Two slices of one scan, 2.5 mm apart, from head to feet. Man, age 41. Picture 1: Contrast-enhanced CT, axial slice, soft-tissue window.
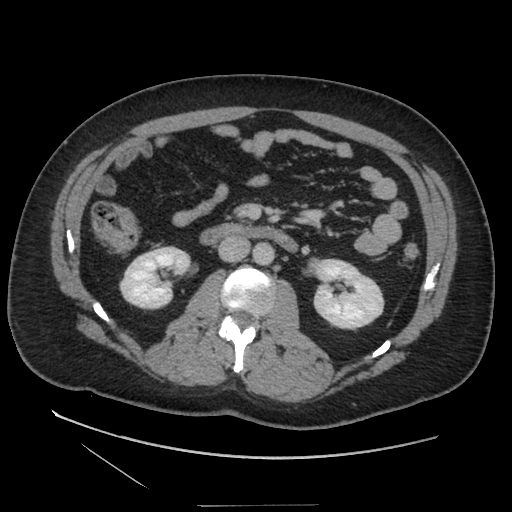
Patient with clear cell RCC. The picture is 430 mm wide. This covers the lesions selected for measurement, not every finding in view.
Selected for measurement:
- Edge of the mass in the left kidney: 13 × 8 mm
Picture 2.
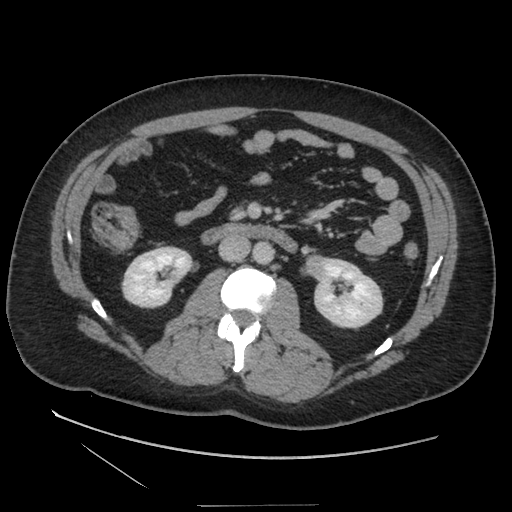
- Mass in the left kidney: 22 × 16 mm